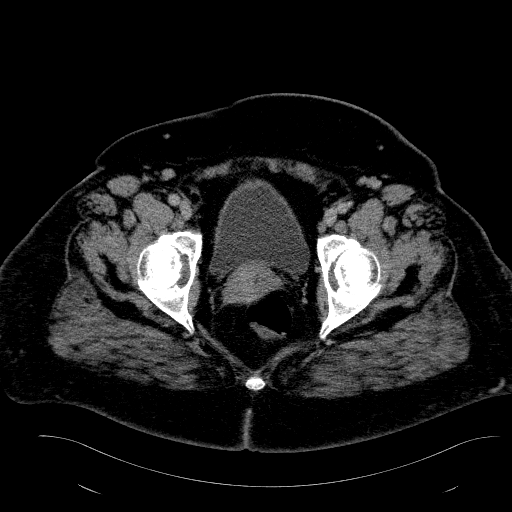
Picture 1: Axial slice of a CT, soft-tissue window (W 300, L 70).
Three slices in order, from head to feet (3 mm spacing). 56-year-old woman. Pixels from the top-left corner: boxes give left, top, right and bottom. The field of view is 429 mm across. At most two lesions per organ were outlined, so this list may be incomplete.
FINDINGS: The outlined region in the uterus is seen (1.6 cm in long axis, averaging 40 HU); <box>249 272 267 287</box>.
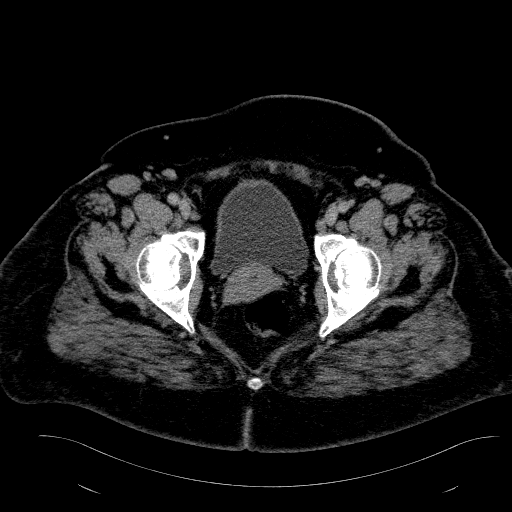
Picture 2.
FINDINGS: The picture shows the outlined region in the uterus, 1.5 × 1.3 cm, mean 45 HU; <box>247 271 264 286</box>.
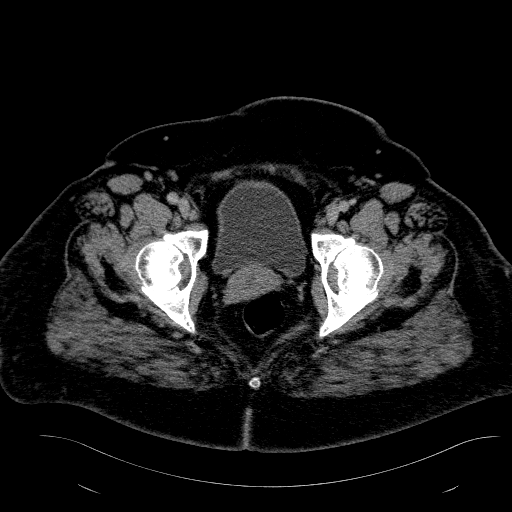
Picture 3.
FINDINGS: The picture shows the outlined region in the uterus, 1.7 cm in long axis, averaging 45 HU; <box>242 273 260 288</box>.